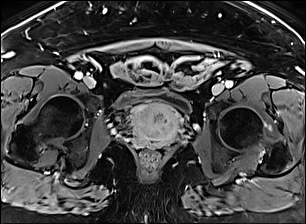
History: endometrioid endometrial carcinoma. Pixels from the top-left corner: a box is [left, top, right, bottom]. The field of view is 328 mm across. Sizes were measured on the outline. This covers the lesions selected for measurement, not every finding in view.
Measured lesion:
- Outer part of the uterine tumor: 3.0 × 2.8 cm; box [146, 106, 170, 133]
Axial slice of a post-contrast fat-suppressed T1-weighted MRI.